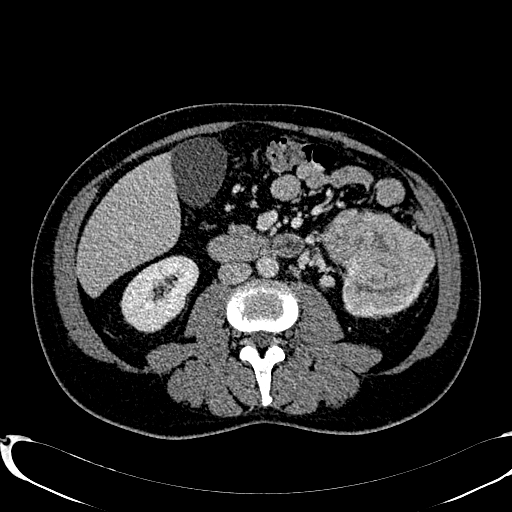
Contrast-enhanced CT (venous phase), axial slice, soft-tissue window (W 300, L 70).
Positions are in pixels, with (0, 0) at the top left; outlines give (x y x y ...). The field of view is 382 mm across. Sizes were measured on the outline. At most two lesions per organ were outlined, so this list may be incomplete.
- Outlined region in the left kidney: 8.7 cm in long axis; outline (349 210 384 214 428 244 434 261 412 303 381 315 354 315 346 310 342 296 346 270 331 258 325 239 334 216)
Pathology of the tumor in the left kidney: renal cell carcinoma of the clear cell type.